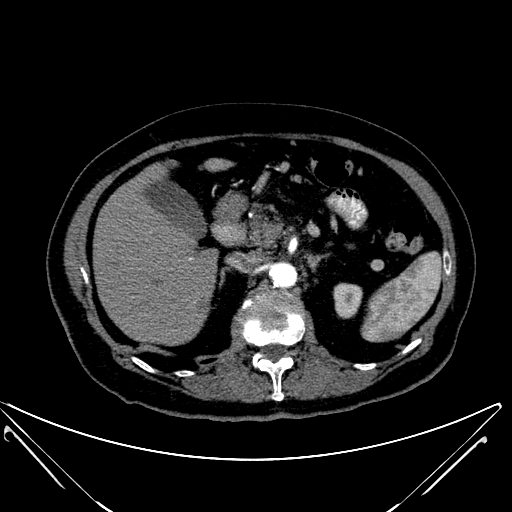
Picture 1: Contrast-enhanced CT, axial slice, soft-tissue window.
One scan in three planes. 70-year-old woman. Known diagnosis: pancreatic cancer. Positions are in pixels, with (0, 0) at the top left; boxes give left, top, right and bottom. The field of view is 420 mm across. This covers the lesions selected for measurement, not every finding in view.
Measured lesion:
- Lesion in the liver: 1.5 cm in long axis; <box>196 297 209 314</box>
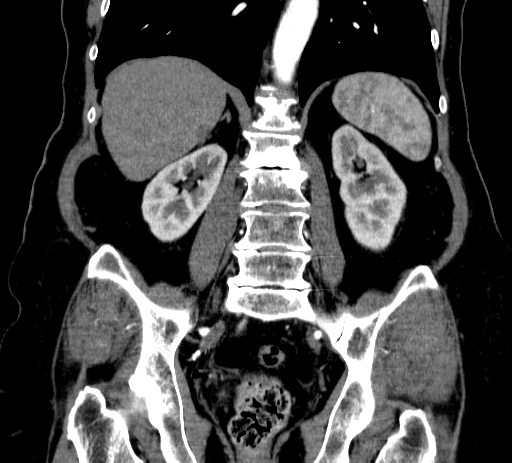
Picture 2: Coronal reformat of a contrast-enhanced CT, soft-tissue window.
- Lesion in the liver: 1.6 × 1.2 cm; <box>195 124 211 138</box>
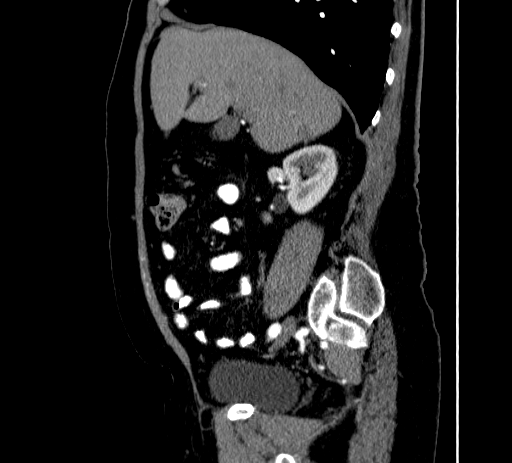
Picture 3: Contrast-enhanced CT, sagittal reformat, soft-tissue window.
- Lesion in the liver: 1.5 cm in long axis; <box>297 124 314 138</box>
Whole lesion in the liver: 1.5 × 1.2 cm across and 1.2 cm from top to bottom; volume about 1.1 mL.